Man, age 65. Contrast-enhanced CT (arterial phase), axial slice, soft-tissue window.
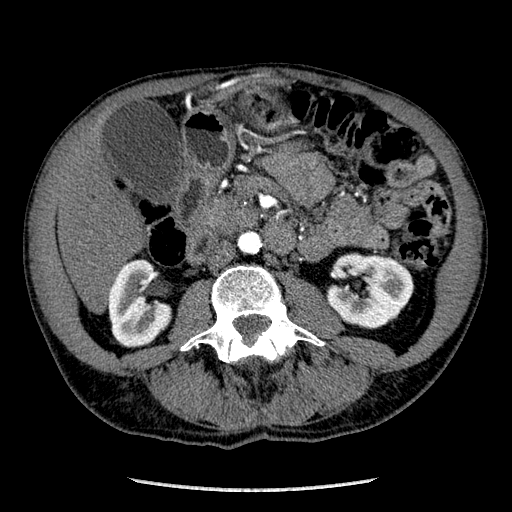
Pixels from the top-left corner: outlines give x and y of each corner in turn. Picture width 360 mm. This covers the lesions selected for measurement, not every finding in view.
Selected for measurement:
- Tumor in the head of the pancreas: 4.2 × 2.9 cm; <outline>230 195 255 206 258 219 255 226 234 235 225 235 203 226 200 222 200 213 211 200</outline>
Pathology of the tumor in the head of the pancreas: pancreatic ductal adenocarcinoma.